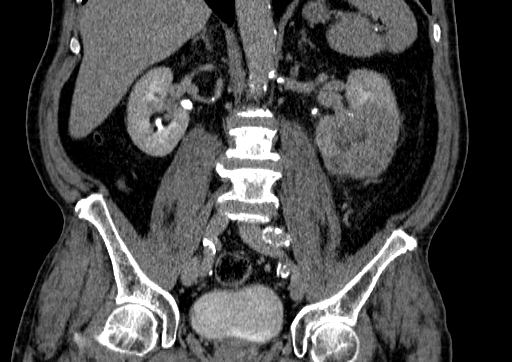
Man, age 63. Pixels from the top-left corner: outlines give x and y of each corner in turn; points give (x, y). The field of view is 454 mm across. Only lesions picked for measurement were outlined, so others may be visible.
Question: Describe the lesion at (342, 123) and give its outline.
Answer: Left renal mass, 84 mm in long axis; <outline>387 98 372 100 377 103 377 107 385 108 382 111 397 119 393 155 383 173 374 177 327 171 330 169 326 168 324 161 330 154 319 139 319 131 328 122 324 118 335 110 330 105 330 100</outline>.
Tissue diagnosis of the left renal mass: clear cell RCC.
Coronal reformat of a contrast-enhanced CT, soft-tissue window.